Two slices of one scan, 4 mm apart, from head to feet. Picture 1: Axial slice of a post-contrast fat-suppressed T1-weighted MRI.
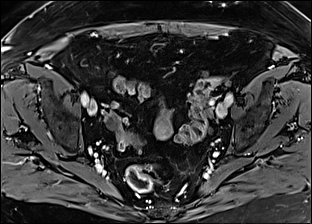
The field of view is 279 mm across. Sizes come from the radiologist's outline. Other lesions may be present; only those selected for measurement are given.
FINDINGS: The edge of the tumor in the uterus is seen (2.0 cm in long axis).
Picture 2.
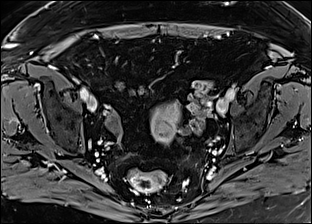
FINDINGS: Tumor in the uterus: 2.9 × 2.3 cm.
IMPRESSION: The tumor in the uterus proved to be endometrioid endometrial carcinoma.